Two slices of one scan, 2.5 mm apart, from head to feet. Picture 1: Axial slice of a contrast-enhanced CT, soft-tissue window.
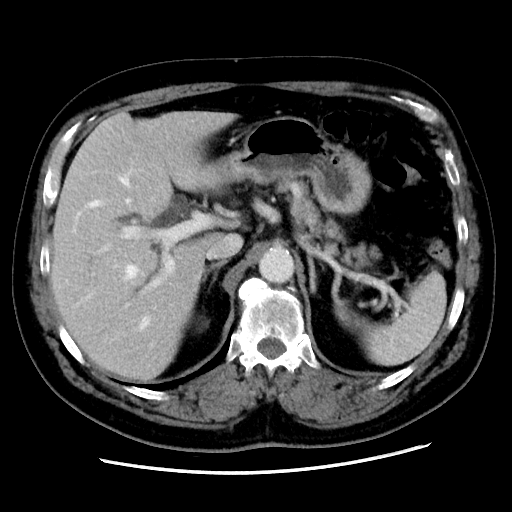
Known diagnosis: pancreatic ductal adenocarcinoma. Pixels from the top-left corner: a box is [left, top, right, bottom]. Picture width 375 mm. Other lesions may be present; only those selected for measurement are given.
Measured lesion: Edge of the perihepatic lymph node: 6 × 4 mm; box [244, 225, 251, 230].
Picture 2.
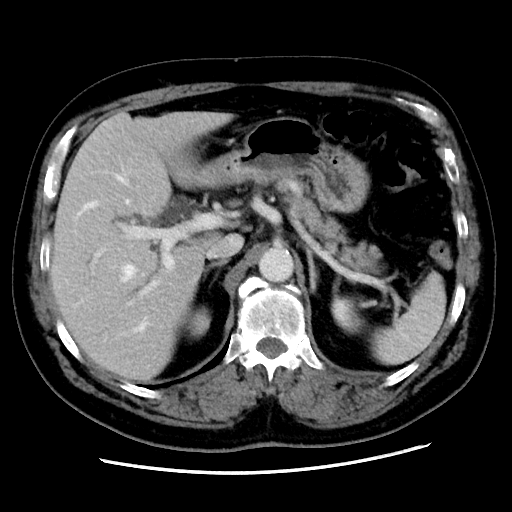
A perihepatic lymph node is seen (5 mm in short axis); box [241, 225, 252, 231].